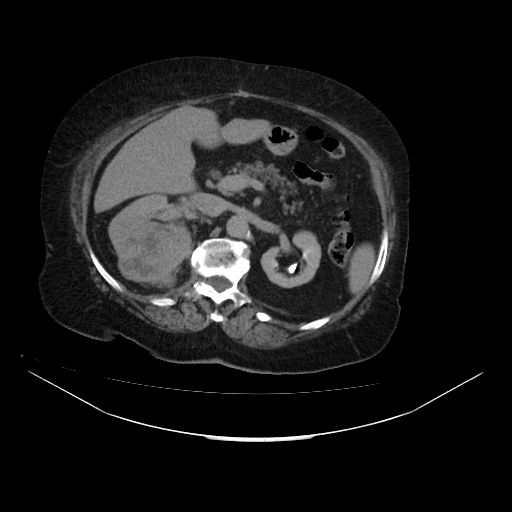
CT, axial slice, soft-tissue window (W 400, L 50).
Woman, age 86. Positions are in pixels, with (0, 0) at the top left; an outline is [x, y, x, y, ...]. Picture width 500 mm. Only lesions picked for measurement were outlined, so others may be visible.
The region outlined for the tumor in the right kidney is seen (8.8 cm in long axis, mean 40 HU); outline [141, 199, 157, 202, 160, 222, 182, 233, 187, 241, 185, 257, 175, 269, 174, 278, 169, 284, 150, 284, 124, 276, 109, 237, 109, 227, 113, 217, 125, 207]. A tumor inside the inferior vena cava is seen (3.2 cm in long axis, about 50 HU); outline [199, 194, 210, 195, 216, 200, 218, 210, 215, 214, 209, 215, 201, 210, 190, 207, 188, 203, 188, 199, 191, 196].
Tissue diagnosis of the tumor in the right kidney: clear cell renal cell carcinoma.